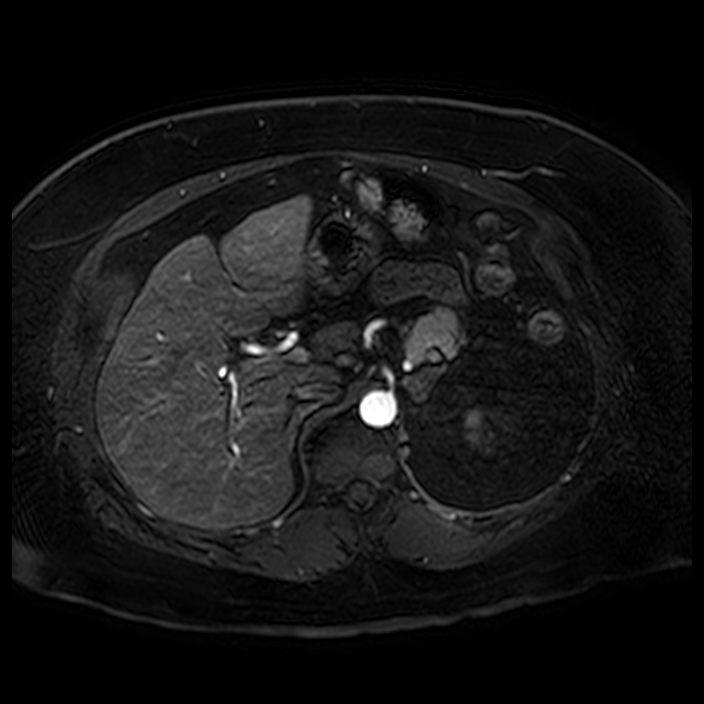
Picture 1: Axial slice of a post-contrast fat-suppressed T1-weighted MRI.
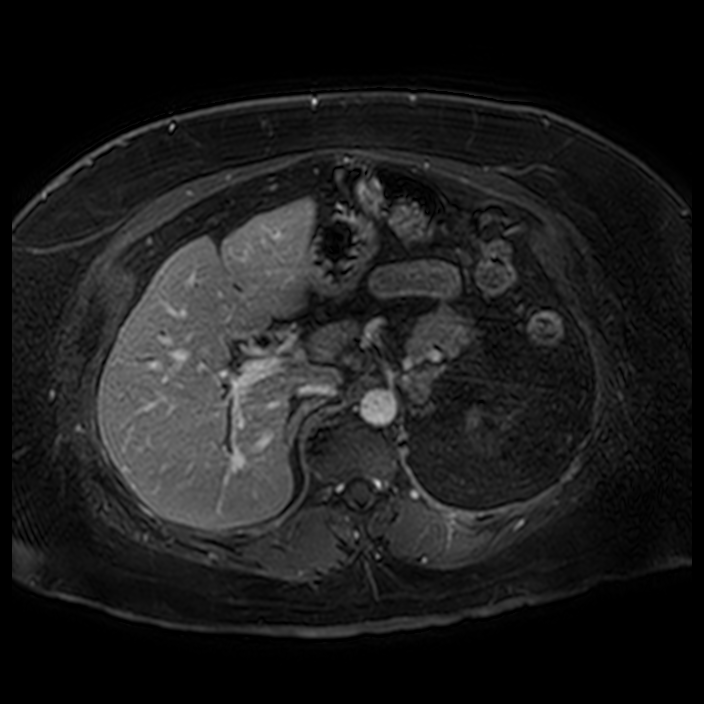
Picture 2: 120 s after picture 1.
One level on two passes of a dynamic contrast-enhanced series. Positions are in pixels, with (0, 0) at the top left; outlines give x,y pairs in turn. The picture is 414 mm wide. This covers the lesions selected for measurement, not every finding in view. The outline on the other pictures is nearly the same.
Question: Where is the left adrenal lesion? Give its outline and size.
Answer: Outline (413,373,419,373,425,375,431,386,428,397,423,402,416,402,409,397,405,387,405,382,407,377), 1.8 cm in long axis.
Signal of the left adrenal lesion, relative to picture 1: 1.3× on picture 2.